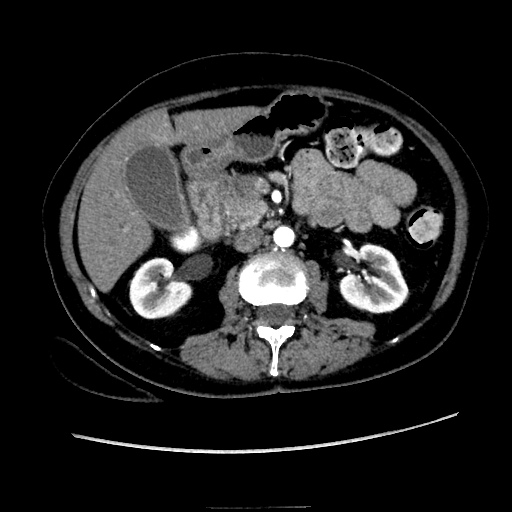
Picture 1: Axial slice of a contrast-enhanced CT (arterial phase), soft-tissue window (W 300, L 70).
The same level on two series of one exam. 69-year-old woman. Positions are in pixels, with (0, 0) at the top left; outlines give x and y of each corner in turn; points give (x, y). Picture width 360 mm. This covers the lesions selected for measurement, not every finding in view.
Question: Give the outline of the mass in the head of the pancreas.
Answer: <outline>241 175 256 176 252 188 259 197 252 208 243 214 231 213 227 211 220 193 221 182 228 178</outline>, 32 × 28 mm, mean 65 HU.
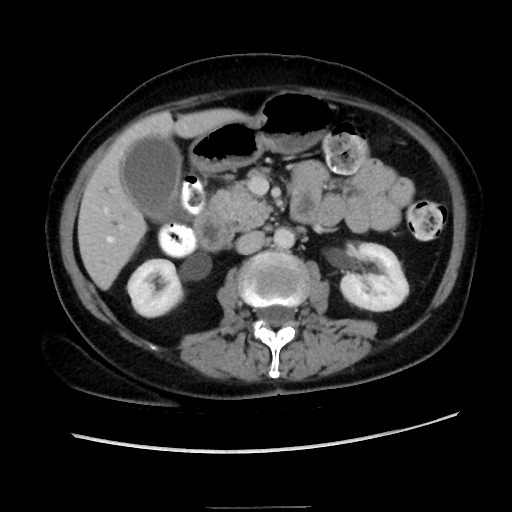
Picture 2: Venous-phase CT, axial slice, soft-tissue window (W 360, L 60).
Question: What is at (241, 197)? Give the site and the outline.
Answer: Mass in the head of the pancreas, 42 × 28 mm, averaging 95 HU; <outline>241 185 255 202 269 207 267 218 256 228 237 230 225 217 213 211 210 206 211 197 220 190</outline>.
The mass in the head of the pancreas measures 65 HU on picture 1 (arterial phase) and 95 HU on picture 2 (venous phase).
Pathology of the mass in the head of the pancreas: pancreatic ductal adenocarcinoma.